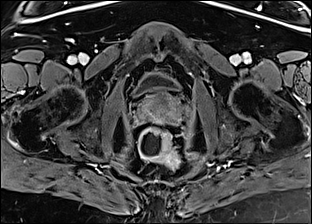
Post-contrast fat-suppressed T1-weighted MRI, axial slice.
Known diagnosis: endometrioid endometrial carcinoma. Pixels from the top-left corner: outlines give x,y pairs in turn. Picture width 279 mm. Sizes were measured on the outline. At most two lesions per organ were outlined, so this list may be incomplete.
Outer part of the uterus: 29 mm in long axis; outline (159,93,169,94,175,101,175,107,169,117,157,120,146,115,144,106,150,97).